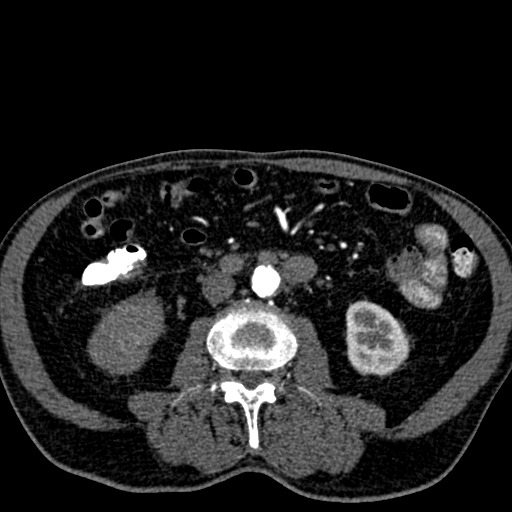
TECHNIQUE: Axial slice of a contrast-enhanced CT (arterial phase), soft-tissue window (W 450, L 110).
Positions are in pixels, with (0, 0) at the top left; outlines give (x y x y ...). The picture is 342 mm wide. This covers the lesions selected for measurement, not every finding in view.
FINDINGS:
1. Outlined region in the right kidney: 6.5 × 4.0 cm, about 65 HU; outline (154 290 163 312 164 327 151 344 143 363 125 374 112 374 91 364 87 345 91 333 103 315 134 294).
2. A para-aortic lymph node is seen (2.4 × 1.9 cm, averaging 65 HU); outline (306 255 313 258 317 266 317 270 315 275 312 278 302 282 293 282 288 280 284 275 282 268 285 261 293 256).